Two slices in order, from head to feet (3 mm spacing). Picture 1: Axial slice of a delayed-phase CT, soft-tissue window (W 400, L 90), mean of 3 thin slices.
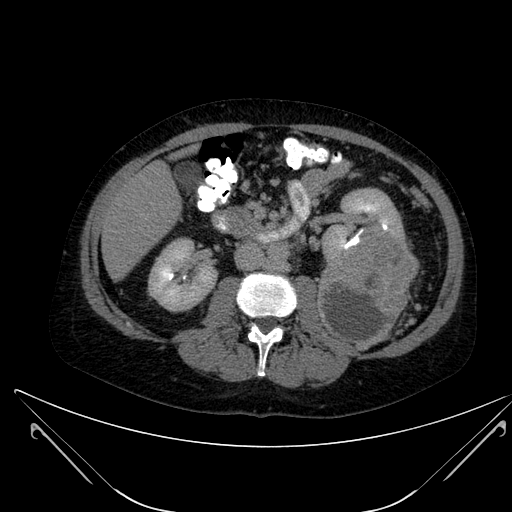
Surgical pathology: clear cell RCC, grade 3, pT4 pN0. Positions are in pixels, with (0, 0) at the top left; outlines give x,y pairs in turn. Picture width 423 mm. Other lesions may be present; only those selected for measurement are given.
FINDINGS: Left renal mass: 10.1 × 7.3 cm, mean 65 HU; outline (376,224,391,229,415,257,418,267,409,285,404,306,387,336,375,343,350,342,334,336,324,326,317,305,319,282,327,264,357,230).
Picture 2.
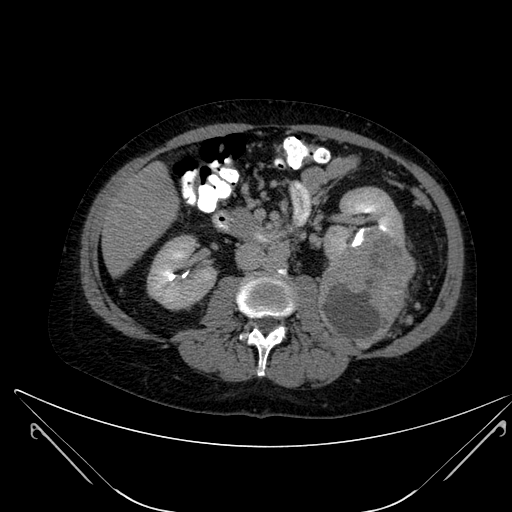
FINDINGS: Left renal mass: 9.8 × 7.2 cm, mean 70 HU; outline (375,226,400,238,413,259,415,268,407,285,405,301,386,334,369,342,351,341,332,333,321,319,318,307,319,285,324,270,350,244,357,231).